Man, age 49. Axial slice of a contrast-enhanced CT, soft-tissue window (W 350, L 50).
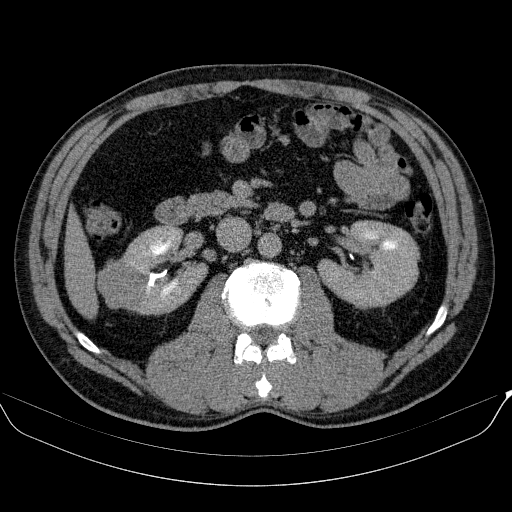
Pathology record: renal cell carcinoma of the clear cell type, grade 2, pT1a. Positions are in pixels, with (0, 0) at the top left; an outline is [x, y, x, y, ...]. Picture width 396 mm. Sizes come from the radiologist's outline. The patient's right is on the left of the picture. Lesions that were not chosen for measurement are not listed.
The picture shows a mass in the right kidney, 40 × 37 mm, averaging 45 HU; outline [121, 259, 145, 274, 147, 280, 144, 287, 135, 295, 117, 307, 112, 308, 98, 291, 96, 279, 99, 269, 104, 262].